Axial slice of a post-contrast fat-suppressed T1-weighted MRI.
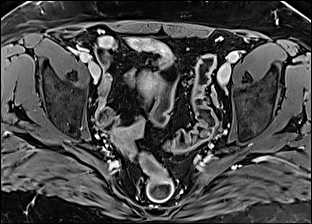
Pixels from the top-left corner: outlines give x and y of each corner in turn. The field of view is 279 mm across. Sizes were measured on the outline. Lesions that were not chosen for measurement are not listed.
- Edge of the uterus: 32 × 16 mm; <outline>142 70 150 70 153 73 154 79 154 89 149 105 140 93 137 83 137 76</outline>